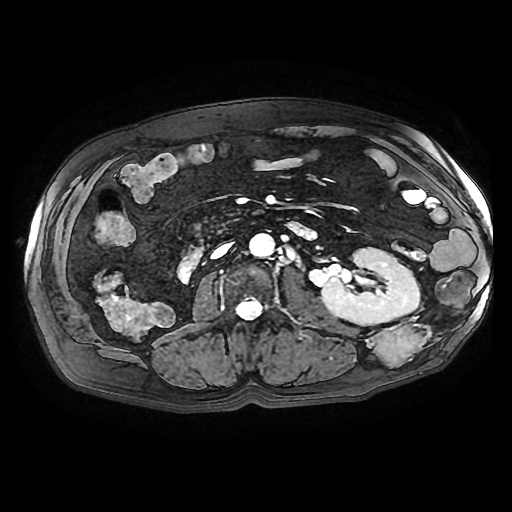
Picture 1: Axial slice of a balanced steady-state MRI.
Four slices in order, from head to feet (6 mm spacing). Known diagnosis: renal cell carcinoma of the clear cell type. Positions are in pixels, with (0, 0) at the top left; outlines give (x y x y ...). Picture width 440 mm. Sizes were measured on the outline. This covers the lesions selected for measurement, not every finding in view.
- Mass in the posterior abdominal wall: 5.1 cm in long axis; outline (402 325 424 336 423 344 399 367 389 367 381 362 366 343 369 337)
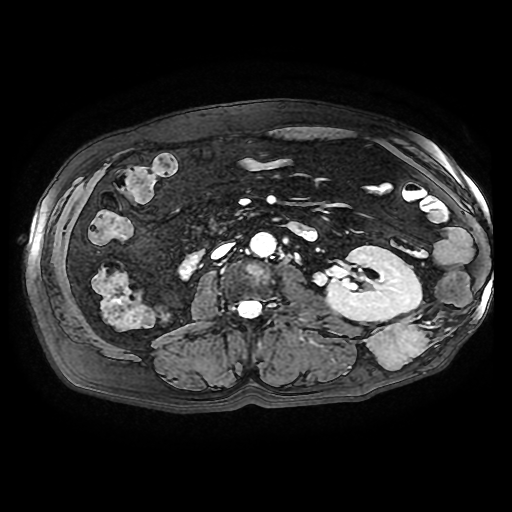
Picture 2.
- Mass in the posterior abdominal wall: 5.6 × 4.0 cm; outline (409 316 416 327 430 337 430 343 401 369 387 370 367 350 366 340 385 327)
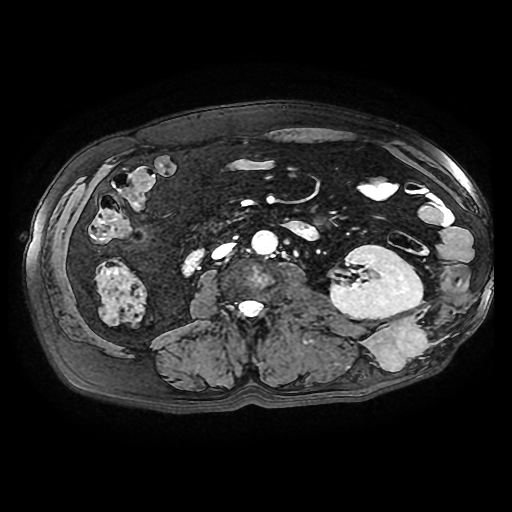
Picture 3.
- Mass in the posterior abdominal wall: 5.8 × 4.2 cm; outline (412 315 415 318 416 325 423 329 426 336 427 346 421 353 407 359 402 369 387 371 380 367 371 351 360 343 394 322)
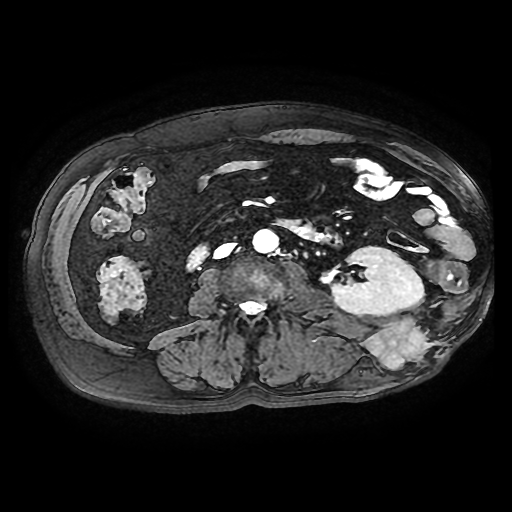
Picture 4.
- Mass in the posterior abdominal wall: 6.1 × 4.3 cm; outline (411 317 415 321 415 327 427 335 431 346 417 360 406 360 398 369 387 368 361 343 389 324)